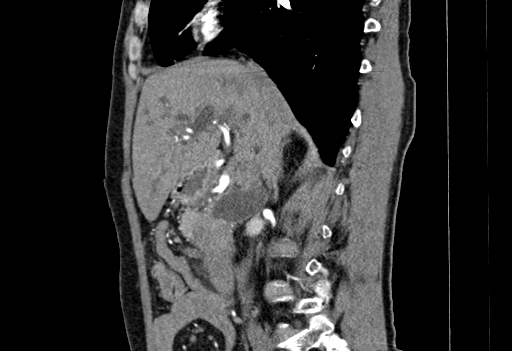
TECHNIQUE: Sagittal reformat of a contrast-enhanced CT, soft-tissue window.
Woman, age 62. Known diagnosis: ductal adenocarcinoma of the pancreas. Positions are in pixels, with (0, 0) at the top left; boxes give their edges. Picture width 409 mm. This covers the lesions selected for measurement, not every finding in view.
FINDINGS: Mass in the head of the pancreas: 34 × 25 mm; box (left=184, top=218, right=223, bottom=252).